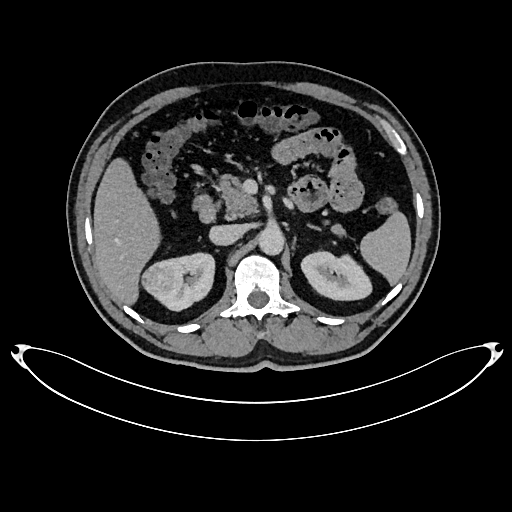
Picture 1: Venous-phase CT, axial slice, soft-tissue window (W 350, L 50).
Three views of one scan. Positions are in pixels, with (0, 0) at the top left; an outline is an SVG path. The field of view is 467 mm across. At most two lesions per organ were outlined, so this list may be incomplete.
The picture shows a mass in the right kidney, 33 × 32 mm; outline M157 263L169 264L175 270V287L172 294L168 296H156L147 291L142 284L141 279L144 271Z.
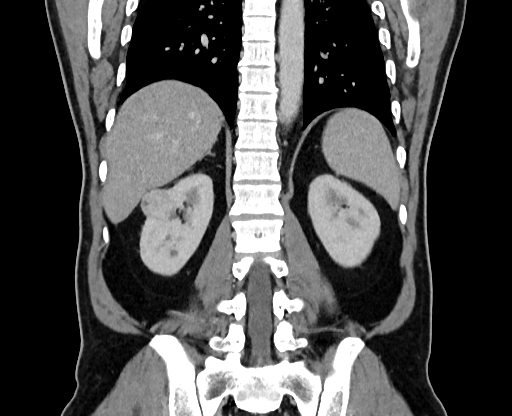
Picture 2: Contrast-enhanced CT (venous phase), coronal reformat, soft-tissue window (W 350, L 50).
The picture shows a mass in the right kidney, 35 × 29 mm; outline M156 188H159L169 191L170 194L173 195L176 201L175 204L176 215L170 221H161L154 219L144 214L142 210L141 201L143 196L148 192Z.
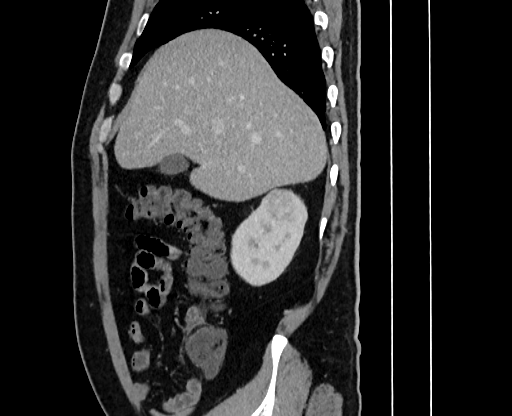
Picture 3: Sagittal reformat of a venous-phase CT, soft-tissue window.
A mass in the right kidney is seen (32 × 30 mm); outline M275 188L291 192L297 201L293 215L283 221L276 220L269 216L263 202L265 195Z.
Over the whole scan the mass in the right kidney measures 33 × 32 × 31 mm (long axis, short axis, height), about 16 mL. Its size fits the recorded stage, pT1a.
The mass in the right kidney proved to be clear cell RCC.